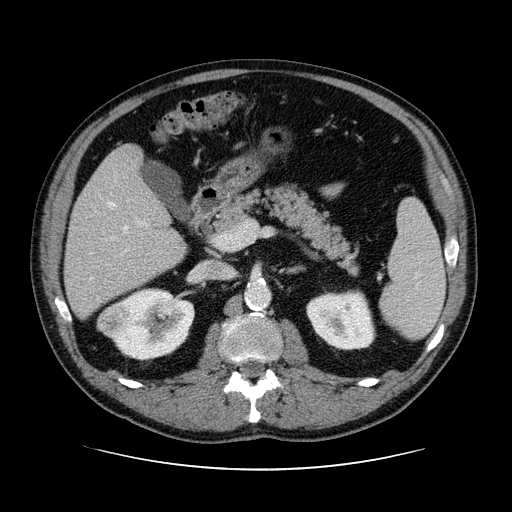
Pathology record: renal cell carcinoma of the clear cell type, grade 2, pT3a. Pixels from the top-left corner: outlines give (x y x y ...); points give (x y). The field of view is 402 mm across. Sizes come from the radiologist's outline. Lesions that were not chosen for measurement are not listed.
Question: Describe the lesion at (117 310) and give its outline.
Answer: Mass in the right kidney, 2.7 cm in long axis; outline (118 304 124 306 127 308 129 313 129 320 125 330 117 335 111 336 103 332 99 328 98 326 98 319 100 313 107 307 112 305).
Axial slice of a contrast-enhanced CT, soft-tissue window.